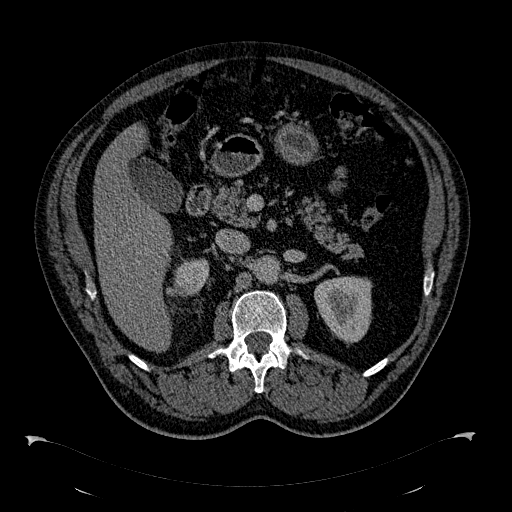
Picture 1: Contrast-enhanced CT, axial slice, soft-tissue window.
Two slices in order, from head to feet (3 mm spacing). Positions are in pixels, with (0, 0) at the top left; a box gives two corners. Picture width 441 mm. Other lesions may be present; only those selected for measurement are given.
- Edge of the tumor in the right kidney: 21 × 17 mm; box x1=174 y1=277 x2=196 y2=296
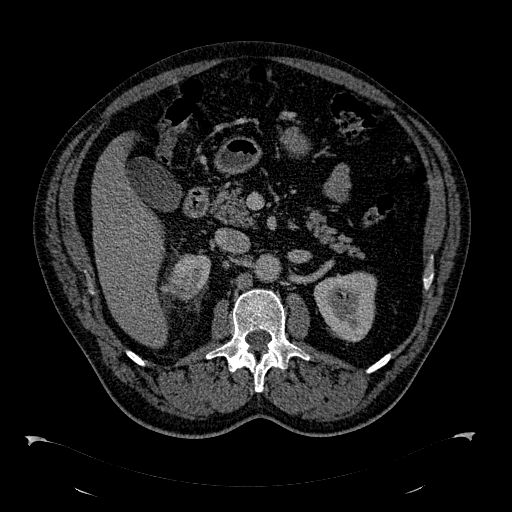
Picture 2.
- Outer part of the tumor in the right kidney: 28 mm in long axis; box x1=167 y1=270 x2=198 y2=299